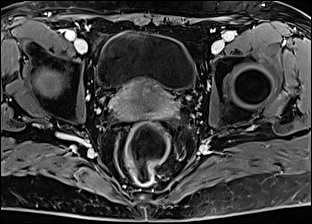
Axial slice of a post-contrast fat-suppressed T1-weighted MRI.
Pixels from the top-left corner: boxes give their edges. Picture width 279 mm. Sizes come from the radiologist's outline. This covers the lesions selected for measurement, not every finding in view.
- Outer part of the uterus: 2.5 cm in long axis; box (left=116, top=101, right=142, bottom=121)